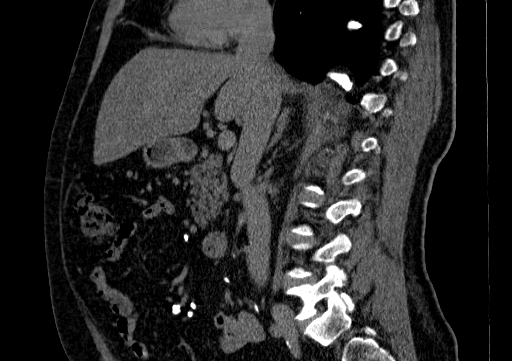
Contrast-enhanced CT (delayed phase), sagittal reformat, soft-tissue window (W 450, L 110).
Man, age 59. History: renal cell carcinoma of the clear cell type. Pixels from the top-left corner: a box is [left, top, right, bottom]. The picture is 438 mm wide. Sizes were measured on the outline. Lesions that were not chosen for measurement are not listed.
- Lesion in the right adrenal gland: 14 mm in long axis, about 30 HU; box [275, 116, 289, 126]